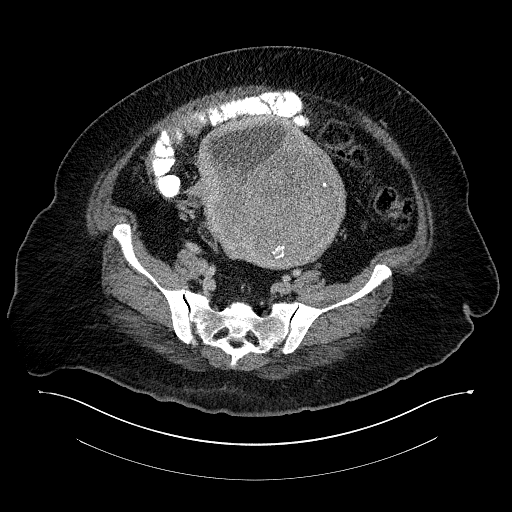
Picture 1: Axial slice of a contrast-enhanced CT, soft-tissue window (W 350, L 50).
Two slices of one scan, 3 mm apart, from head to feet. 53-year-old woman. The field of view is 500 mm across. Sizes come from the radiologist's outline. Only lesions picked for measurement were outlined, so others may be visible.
Uterus (wall and tumor together): 163 mm in long axis, averaging 65 HU.
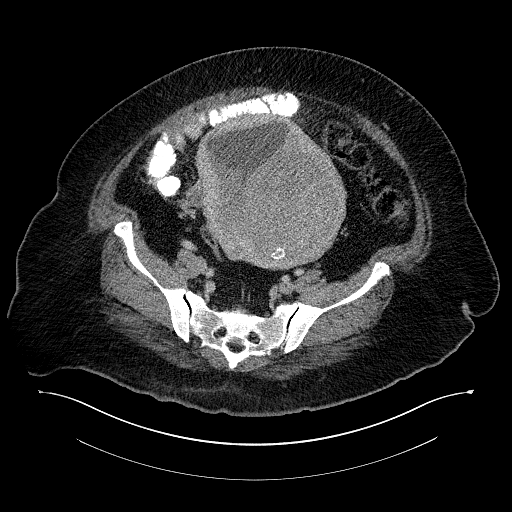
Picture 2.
The picture shows the uterus (wall and tumor together), 163 × 137 mm, about 60 HU.
Pathology of the tumor in the uterus: endometrioid adenocarcinoma of the endometrium.